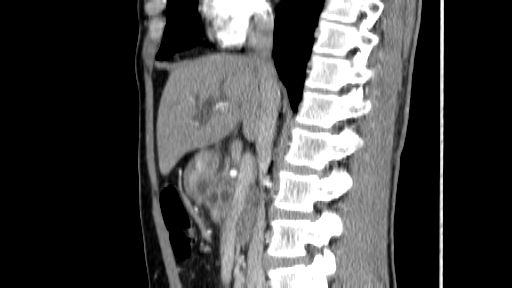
Sagittal reformat of a contrast-enhanced CT (arterial phase), soft-tissue window (W 350, L 50).
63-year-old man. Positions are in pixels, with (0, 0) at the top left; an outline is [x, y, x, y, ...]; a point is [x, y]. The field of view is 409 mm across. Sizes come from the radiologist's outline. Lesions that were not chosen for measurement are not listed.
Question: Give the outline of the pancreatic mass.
Answer: Outline [215, 173, 217, 175, 226, 175, 226, 179, 230, 181, 225, 183, 225, 187, 222, 188, 216, 196, 217, 201, 213, 204, 195, 204, 191, 198, 185, 192, 185, 188, 191, 187, 196, 178, 201, 175], 38 × 24 mm.
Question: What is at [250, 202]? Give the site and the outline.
Answer: Mass in the pancreas, 43 × 12 mm; outline [248, 193, 257, 193, 258, 199, 255, 205, 257, 208, 254, 221, 251, 223, 253, 229, 252, 236, 245, 244, 242, 244, 238, 236, 242, 229, 238, 226, 238, 220, 245, 209].